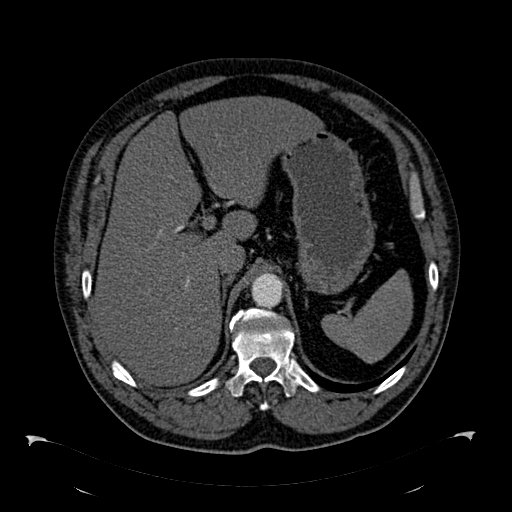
Picture 1: Contrast-enhanced CT, axial slice, soft-tissue window (W 450, L 110), mean of 3 thin slices.
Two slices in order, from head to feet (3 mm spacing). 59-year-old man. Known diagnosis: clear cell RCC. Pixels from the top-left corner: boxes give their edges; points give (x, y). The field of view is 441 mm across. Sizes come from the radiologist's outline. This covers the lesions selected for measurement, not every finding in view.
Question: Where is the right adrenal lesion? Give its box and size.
Answer: Box (left=223, top=273, right=235, bottom=287), 15 × 8 mm.
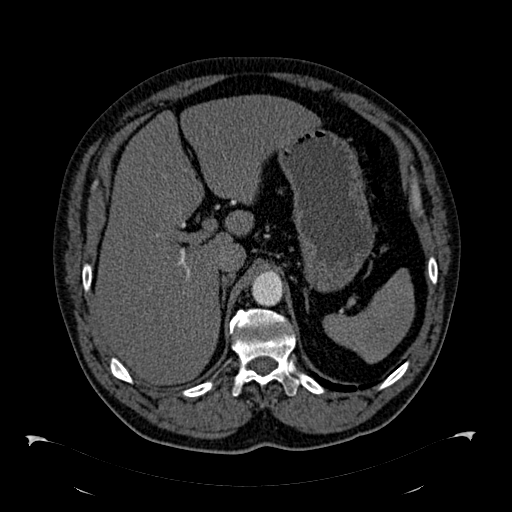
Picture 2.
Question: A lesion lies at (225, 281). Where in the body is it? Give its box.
Answer: Right adrenal lesion, 15 × 10 mm; box (left=222, top=273, right=235, bottom=288).